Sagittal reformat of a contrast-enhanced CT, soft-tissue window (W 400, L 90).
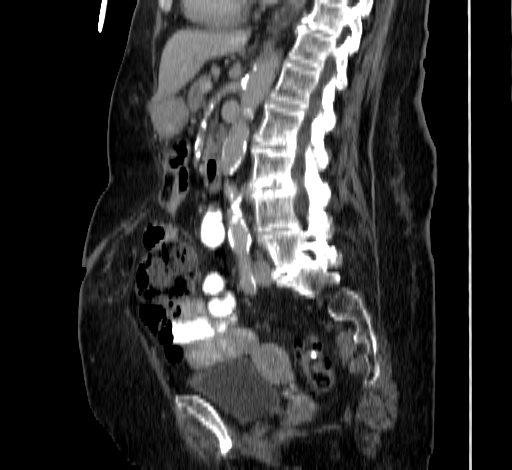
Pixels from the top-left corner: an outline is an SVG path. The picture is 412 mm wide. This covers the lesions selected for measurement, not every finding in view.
The uterus (wall and tumor together) (part 1 of 2) is seen (4.2 × 2.8 cm, averaging 65 HU); outline M264 343H275L282 347L291 362L294 383H270L260 375L251 356L255 353L256 347Z. The picture shows the uterus (wall and tumor together) (part 2 of 2), 3.2 cm in long axis; outline M310 399L313 400L315 409L310 420L306 421H298L295 424H281V422L286 416L287 408L291 405L293 400Z.
The tumor in the uterus proved to be endometrioid endometrial carcinoma.